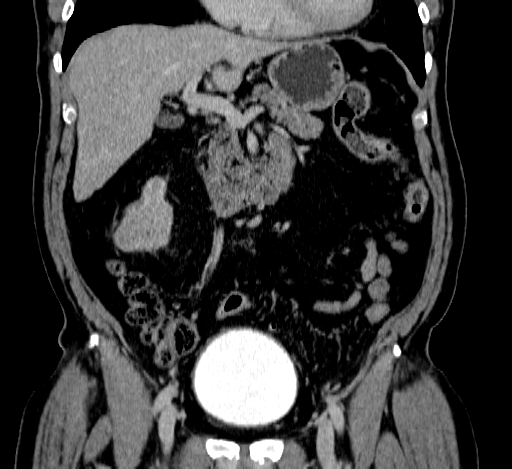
Coronal reformat of a contrast-enhanced CT (delayed phase), soft-tissue window (W 300, L 70).
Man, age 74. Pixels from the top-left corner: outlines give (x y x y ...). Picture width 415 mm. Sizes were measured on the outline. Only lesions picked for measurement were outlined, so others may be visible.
A right renal mass is seen (67 × 43 mm); outline (148 180 163 180 165 184 164 199 172 211 169 243 148 251 121 251 115 243 115 233 127 208 137 199).
Pathology of the right renal mass: renal cell carcinoma of the clear cell type.